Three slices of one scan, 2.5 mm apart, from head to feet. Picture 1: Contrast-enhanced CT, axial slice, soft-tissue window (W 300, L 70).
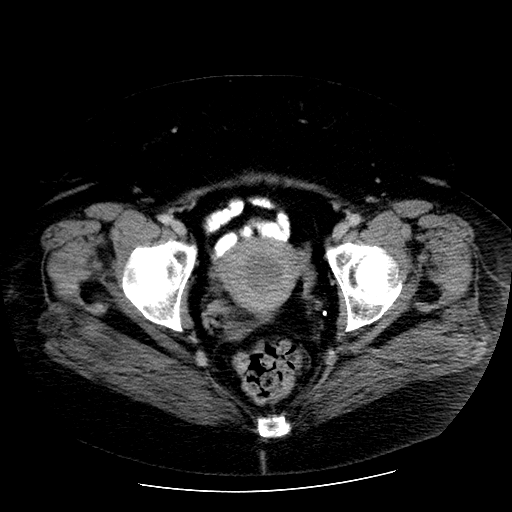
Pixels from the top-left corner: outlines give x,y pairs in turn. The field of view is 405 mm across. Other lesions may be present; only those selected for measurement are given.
Measured lesion:
- Uterine tumor: 38 mm in long axis, about 65 HU; outline (257,252,275,254,283,259,285,264,285,272,273,291,263,299,258,299,249,293,243,276,244,259,250,254)
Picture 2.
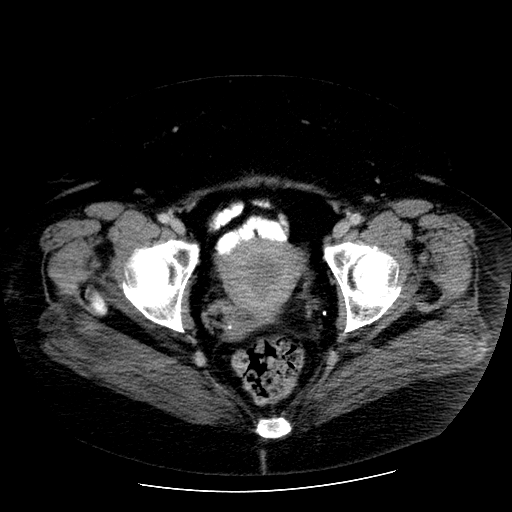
- Uterine tumor: 41 × 33 mm, about 70 HU; outline (256,253,267,253,275,256,283,261,285,268,283,275,273,287,267,301,262,303,256,303,252,300,244,275,245,261,248,256)
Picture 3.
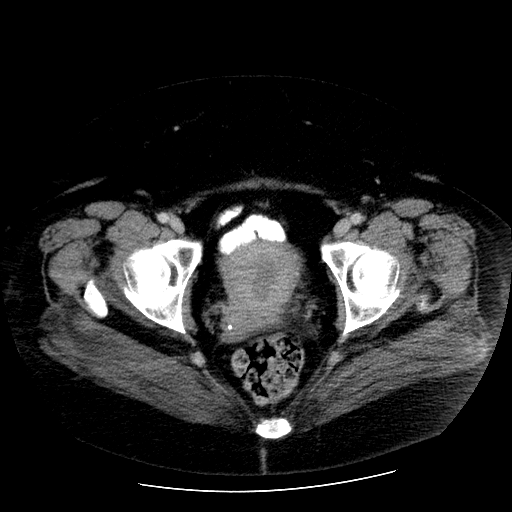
- Uterine tumor: 40 × 24 mm, about 75 HU; outline (266,256,280,264,282,273,268,301,258,305,253,302,251,297,253,267,258,257)
Tissue diagnosis of the uterine tumor: endometrial carcinoma, endometrioid type.